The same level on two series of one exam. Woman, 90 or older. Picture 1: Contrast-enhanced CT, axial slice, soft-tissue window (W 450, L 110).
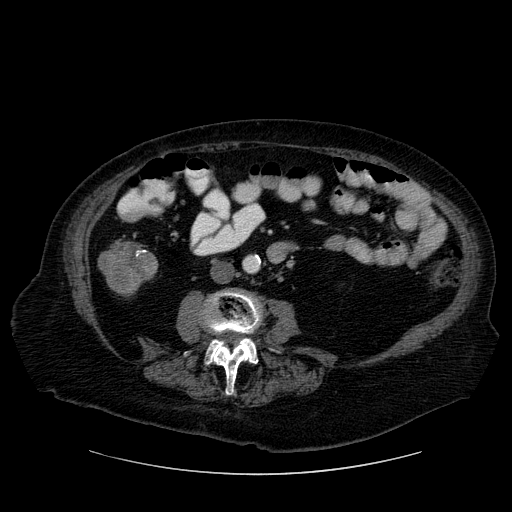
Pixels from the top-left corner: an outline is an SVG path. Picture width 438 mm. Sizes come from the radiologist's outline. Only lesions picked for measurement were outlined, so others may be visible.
FINDINGS: Mass in the right kidney: 52 mm in long axis, averaging 75 HU; outline M120 241L138 243L155 256L158 265L155 275L141 283L130 293H120L109 287L98 263L99 254L108 249L113 243Z.
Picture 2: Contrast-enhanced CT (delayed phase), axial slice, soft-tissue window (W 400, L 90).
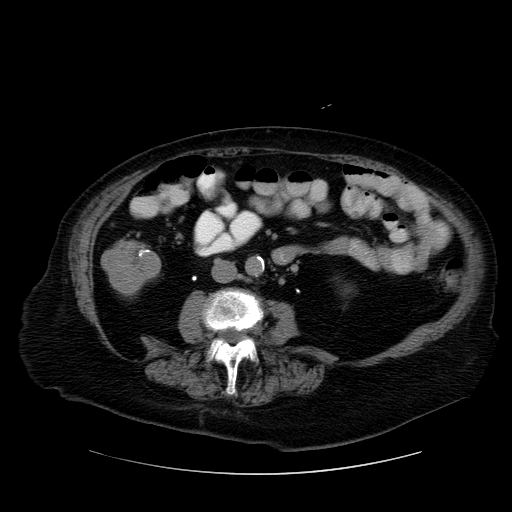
FINDINGS: A mass in the right kidney is seen (50 × 47 mm, mean 75 HU); outline M133 239L142 242L157 255L160 269L156 276L143 283L139 291L124 293L111 285L103 266V257L114 244Z.
Mean attenuation of the mass in the right kidney: 75 HU on picture 1 and 75 HU on picture 2 (delayed phase).
IMPRESSION: Pathology of the mass in the right kidney: clear cell RCC.